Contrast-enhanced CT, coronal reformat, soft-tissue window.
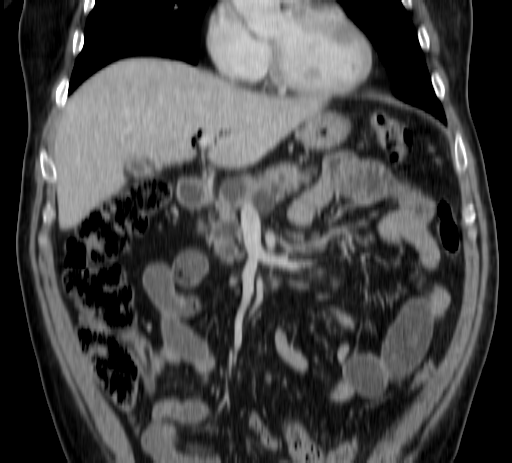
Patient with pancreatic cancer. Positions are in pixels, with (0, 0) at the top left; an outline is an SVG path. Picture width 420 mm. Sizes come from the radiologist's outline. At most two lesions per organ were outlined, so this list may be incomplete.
The picture shows a pancreatic lesion, 24 × 13 mm; outline M221 222H236L241 225L240 230L243 233L238 237H220L215 233V226Z. The picture shows a pancreatic mass, 24 mm in long axis; outline M228 177H235L237 181L241 183L243 188L248 190L242 201L239 203H227L222 199L223 193L220 190V186L224 180Z.